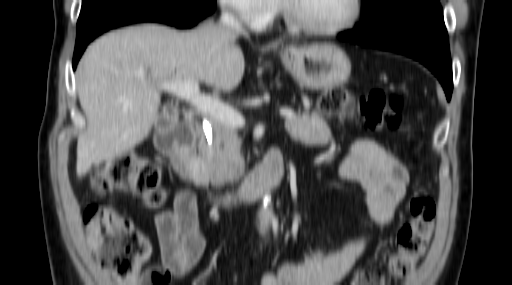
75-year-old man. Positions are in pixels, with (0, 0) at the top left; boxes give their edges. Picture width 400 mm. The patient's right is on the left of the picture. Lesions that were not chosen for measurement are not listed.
FINDINGS: Pancreatic head mass: 18 mm in long axis, mean 95 HU; box (left=191, top=170, right=211, bottom=185).
IMPRESSION: Tissue diagnosis of the pancreatic head mass: pancreatic ductal adenocarcinoma.
Coronal reformat of a contrast-enhanced CT, soft-tissue window (W 350, L 50).